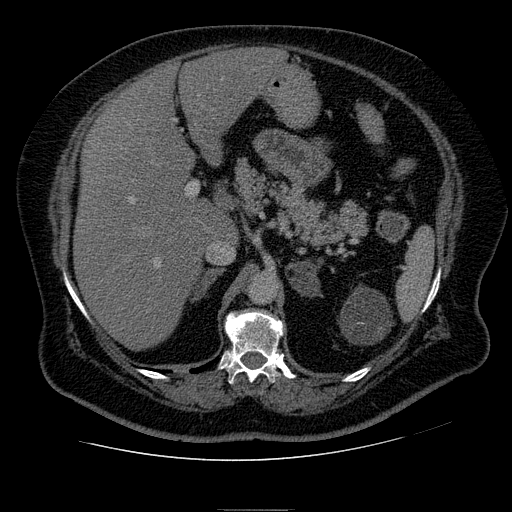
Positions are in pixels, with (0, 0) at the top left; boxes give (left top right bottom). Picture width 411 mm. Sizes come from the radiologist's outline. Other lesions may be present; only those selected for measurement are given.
- Mass in the left adrenal gland: 3.5 × 2.6 cm; box (284 261 320 297)
- Left renal mass: 4.8 × 4.3 cm; box (340 287 392 344)
Axial slice of a contrast-enhanced CT, soft-tissue window.